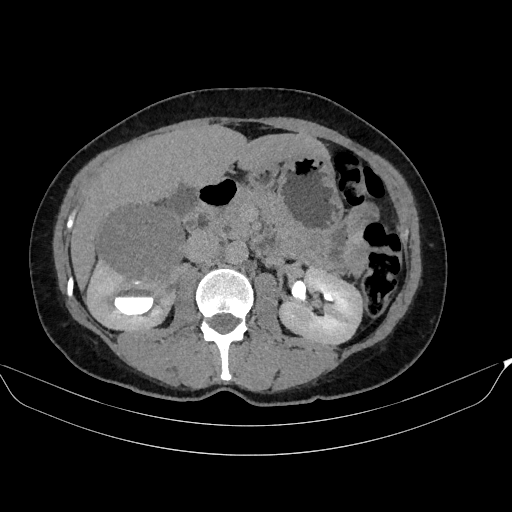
Contrast-enhanced CT (delayed phase), axial slice, soft-tissue window (W 350, L 50).
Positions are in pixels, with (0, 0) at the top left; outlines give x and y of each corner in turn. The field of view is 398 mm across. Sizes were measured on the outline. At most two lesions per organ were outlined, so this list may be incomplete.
Selected for measurement: Mass in the right kidney: 71 mm in long axis; <outline>140 201 178 216 184 234 184 250 179 262 165 281 155 284 128 281 100 260 95 240 97 226 109 210 117 205</outline>.
Pathology of the mass in the right kidney: clear cell RCC.